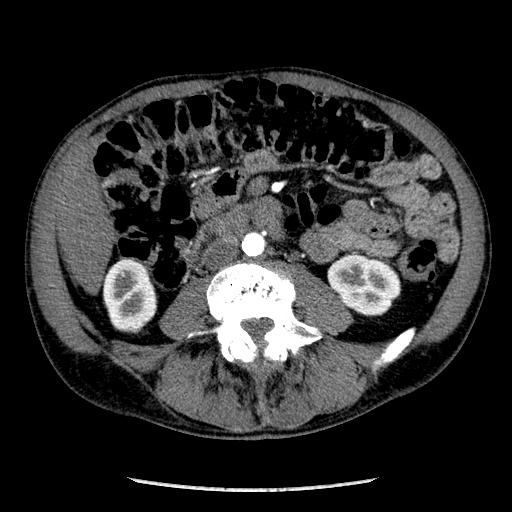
Picture 1: Axial slice of an arterial-phase CT, soft-tissue window.
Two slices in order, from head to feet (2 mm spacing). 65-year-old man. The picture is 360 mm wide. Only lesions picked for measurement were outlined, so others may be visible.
Selected for measurement: A pancreatic head mass is seen (25 × 20 mm).
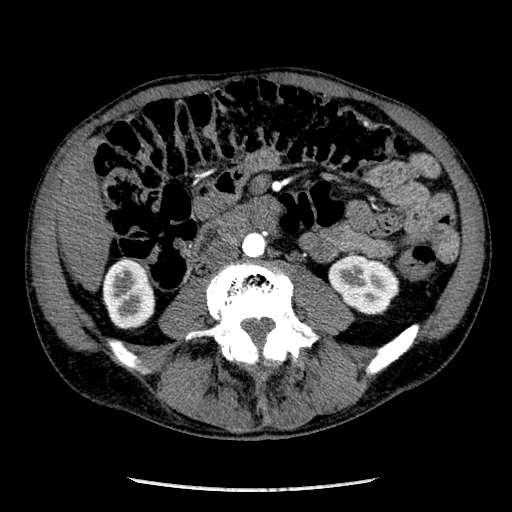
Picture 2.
A pancreatic head mass is seen (27 × 21 mm).
Tissue diagnosis of the pancreatic head mass: pancreatic ductal adenocarcinoma.